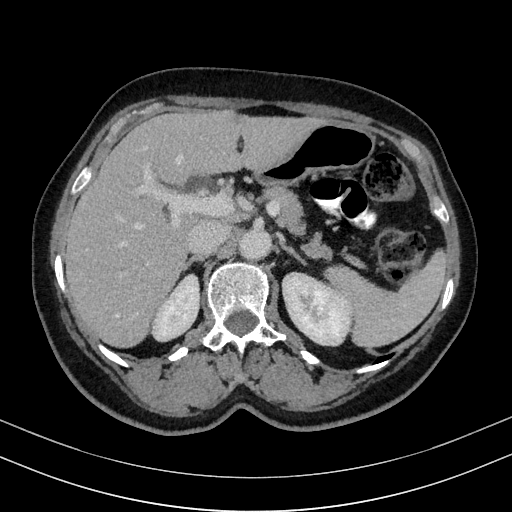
Picture 1: Axial slice of a venous-phase CT, soft-tissue window (W 350, L 50).
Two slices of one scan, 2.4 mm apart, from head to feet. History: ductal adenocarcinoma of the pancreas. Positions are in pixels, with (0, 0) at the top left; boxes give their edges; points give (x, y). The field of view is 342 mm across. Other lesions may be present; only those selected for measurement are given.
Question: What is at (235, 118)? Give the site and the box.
Answer: Edge of the lesion in the liver, 6 mm in long axis; box (left=234, top=116, right=239, bottom=123).
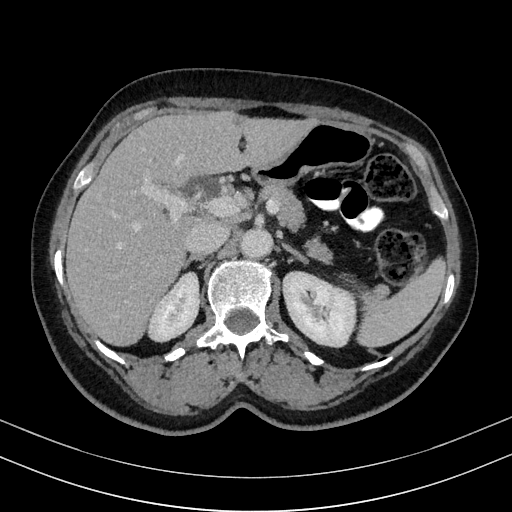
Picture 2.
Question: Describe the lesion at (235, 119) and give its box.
Answer: Lesion in the liver, 7 × 5 mm; box (left=233, top=117, right=240, bottom=126).